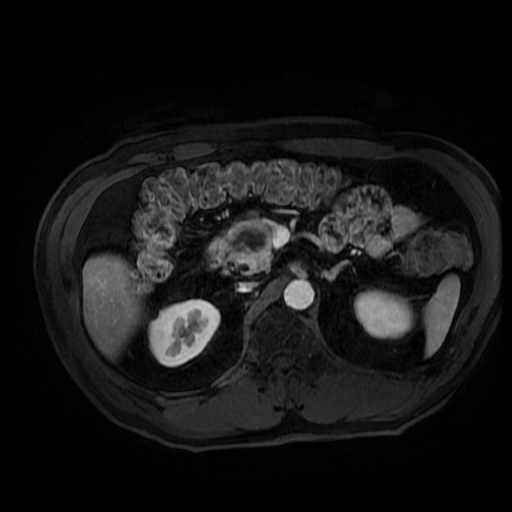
Picture 1: Axial slice of a post-contrast fat-suppressed T1-weighted MRI.
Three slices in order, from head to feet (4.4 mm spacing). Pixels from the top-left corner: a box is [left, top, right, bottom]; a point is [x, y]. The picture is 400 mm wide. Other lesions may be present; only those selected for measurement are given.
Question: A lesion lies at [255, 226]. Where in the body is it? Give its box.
Answer: Tumor in the head of the pancreas, 3.6 × 2.7 cm; box [228, 219, 271, 255].
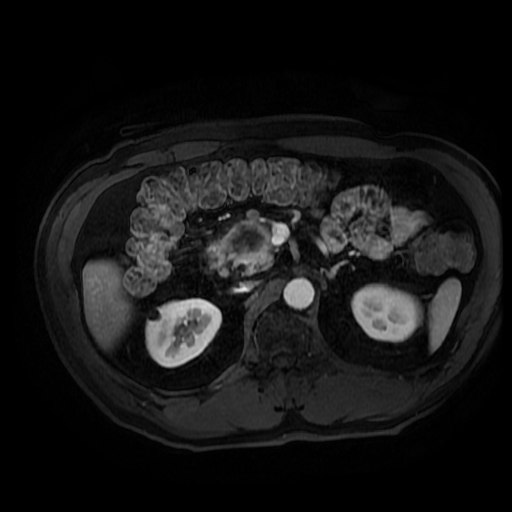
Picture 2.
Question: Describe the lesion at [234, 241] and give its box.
Answer: Tumor in the head of the pancreas, 3.4 × 2.9 cm; box [226, 221, 266, 257].
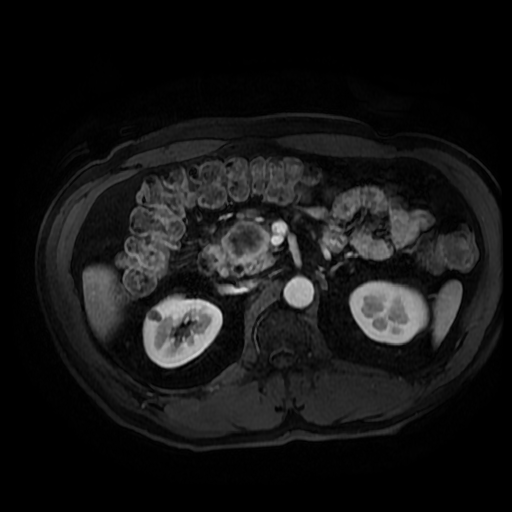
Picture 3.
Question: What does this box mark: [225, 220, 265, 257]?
Answer: Tumor in the head of the pancreas, 3.3 × 2.9 cm.
Tissue diagnosis of the tumor in the head of the pancreas: ductal adenocarcinoma of the pancreas.